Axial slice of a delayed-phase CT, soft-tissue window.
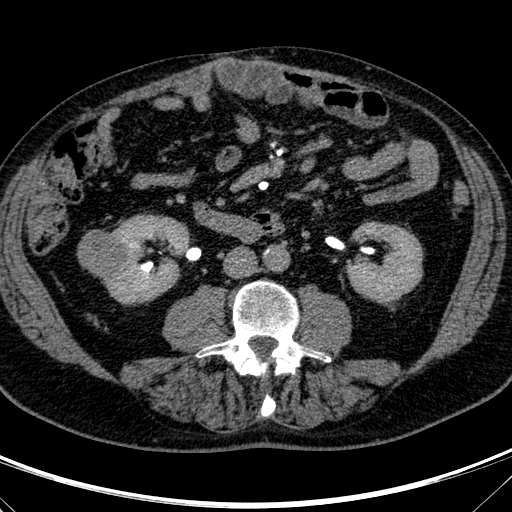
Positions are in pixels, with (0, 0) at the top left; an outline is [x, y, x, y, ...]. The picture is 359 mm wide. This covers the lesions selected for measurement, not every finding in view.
Measured lesion: The picture shows a tumor in the right kidney, 36 × 30 mm; outline [92, 230, 100, 230, 123, 241, 127, 251, 127, 258, 125, 265, 119, 273, 110, 276, 102, 276, 91, 272, 80, 263, 78, 258, 78, 245, 87, 232].
Pathology of the tumor in the right kidney: renal cell carcinoma of the clear cell type.